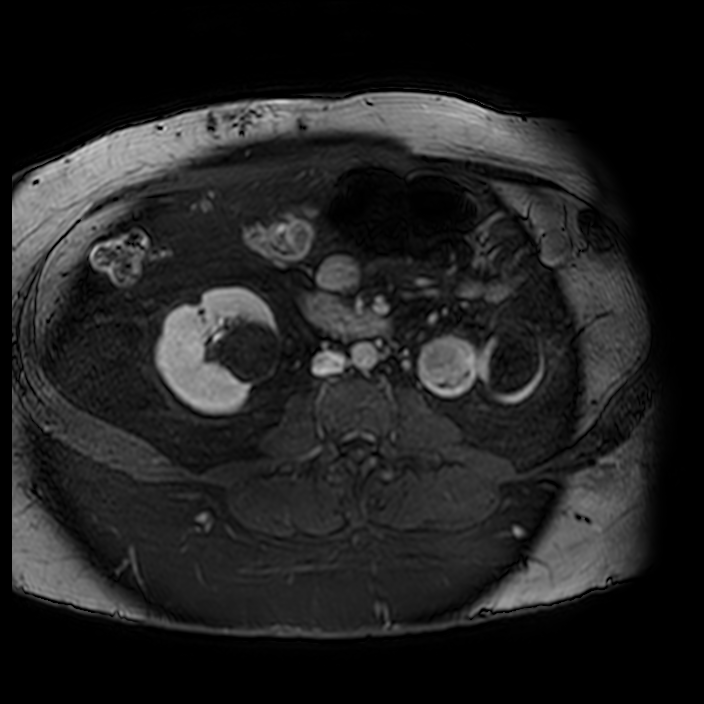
Post-contrast fat-suppressed T1-weighted MRI, axial slice.
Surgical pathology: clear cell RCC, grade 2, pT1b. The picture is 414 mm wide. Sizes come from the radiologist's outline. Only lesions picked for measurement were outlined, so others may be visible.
Measured lesion: The picture shows a mass in the left kidney, 3.8 × 3.6 cm.